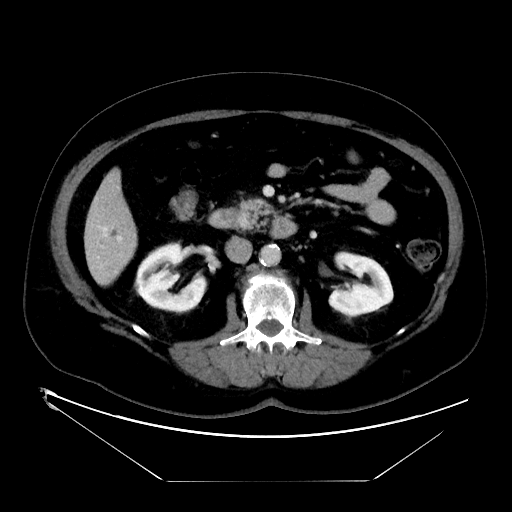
Picture 1: Contrast-enhanced CT, axial slice, soft-tissue window.
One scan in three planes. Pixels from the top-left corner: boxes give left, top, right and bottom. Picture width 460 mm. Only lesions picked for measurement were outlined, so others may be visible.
[{"finding": "tumor in the pancreas", "details": "22 × 16 mm", "box": "<box>219 206 242 224</box>"}]
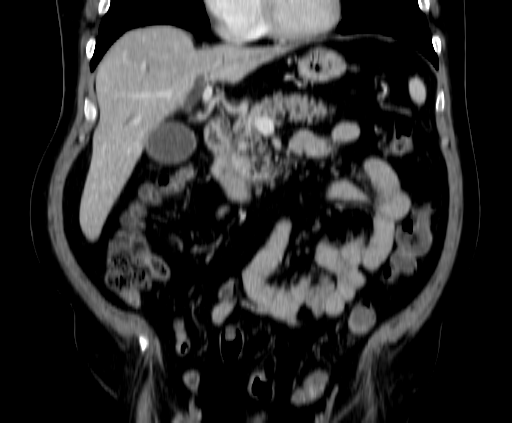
Picture 2: Coronal reformat of a contrast-enhanced CT, soft-tissue window.
[{"finding": "tumor in the pancreas", "details": "22 mm in long axis", "box": "<box>219 164 242 174</box>"}]
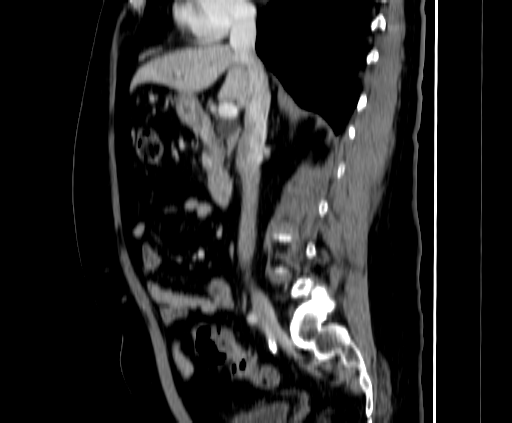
Picture 3: Sagittal reformat of a contrast-enhanced CT, soft-tissue window.
[{"finding": "tumor in the pancreas", "details": "19 mm in long axis", "box": "<box>205 164 224 174</box>"}]
Over the whole scan the tumor in the pancreas measures 22 × 16 × 10 mm (long axis, short axis, height), about 2.1 mL.